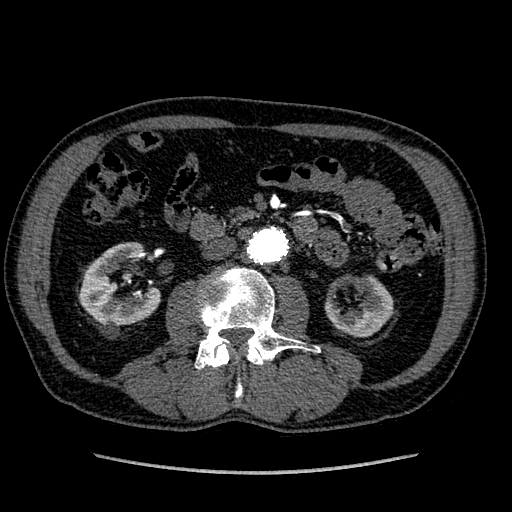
Picture 1: Axial slice of a CT, soft-tissue window.
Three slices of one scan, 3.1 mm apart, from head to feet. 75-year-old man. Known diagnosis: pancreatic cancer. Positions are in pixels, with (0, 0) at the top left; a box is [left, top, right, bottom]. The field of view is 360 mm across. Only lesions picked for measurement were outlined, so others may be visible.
The picture shows a lesion in the right kidney, 1.3 × 1.2 cm; box [101, 321, 118, 339].
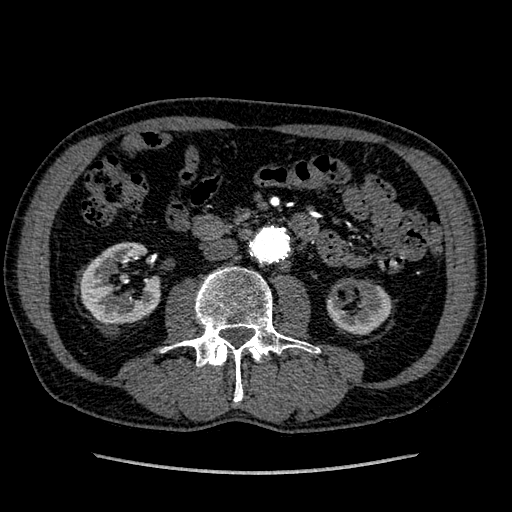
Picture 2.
A lesion in the right kidney is seen (1.1 × 1.1 cm); box [104, 323, 118, 337].
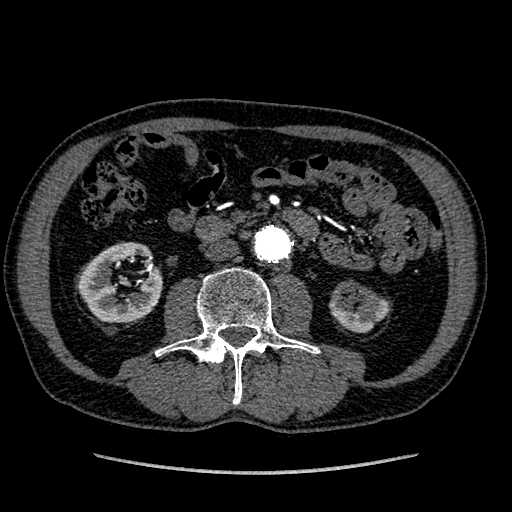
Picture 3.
The edge of the lesion in the right kidney is seen (0.8 cm in long axis); box [107, 325, 115, 334].